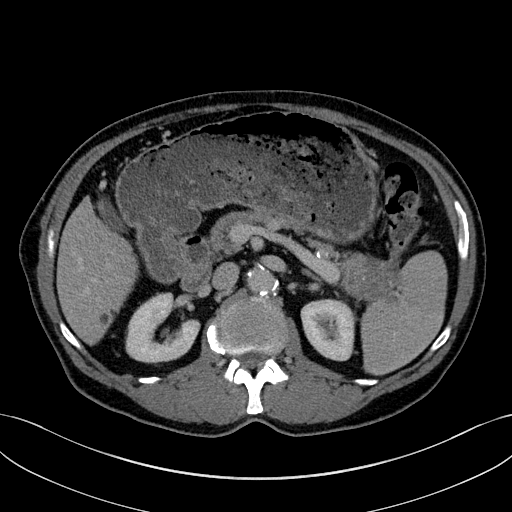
Picture 1: Axial slice of a venous-phase CT, soft-tissue window (W 400, L 90).
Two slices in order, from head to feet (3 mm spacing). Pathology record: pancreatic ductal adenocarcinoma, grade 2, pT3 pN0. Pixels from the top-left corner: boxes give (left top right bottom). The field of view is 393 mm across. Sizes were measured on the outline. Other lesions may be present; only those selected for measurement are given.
The picture shows a pancreatic tail mass, 5.2 cm in long axis, averaging 60 HU; box (339 252 401 300).
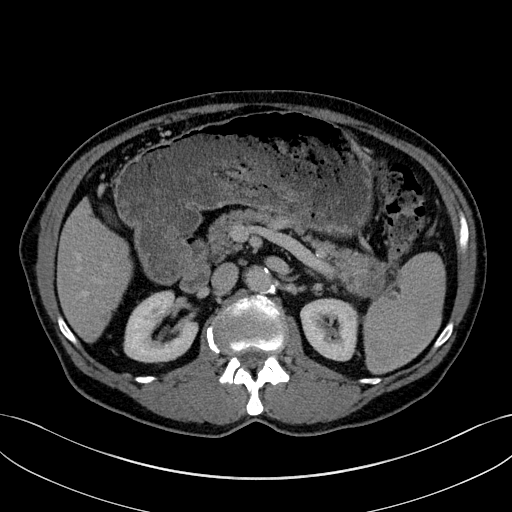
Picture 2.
Pancreatic tail mass: 5.0 × 3.5 cm, about 65 HU; box (335 248 388 300).